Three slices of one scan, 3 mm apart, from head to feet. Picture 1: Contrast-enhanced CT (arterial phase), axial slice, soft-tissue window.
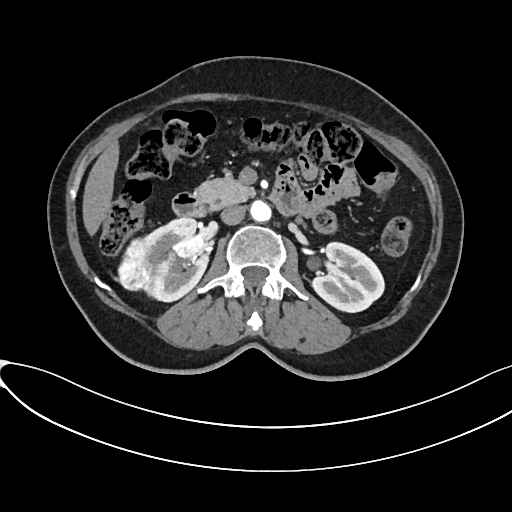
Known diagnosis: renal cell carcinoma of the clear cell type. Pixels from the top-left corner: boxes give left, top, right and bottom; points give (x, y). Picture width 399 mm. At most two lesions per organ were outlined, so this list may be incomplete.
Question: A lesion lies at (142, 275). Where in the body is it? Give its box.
Answer: Edge of the tumor in the right kidney, 4.2 × 3.6 cm; <box>120 239 167 290</box>.
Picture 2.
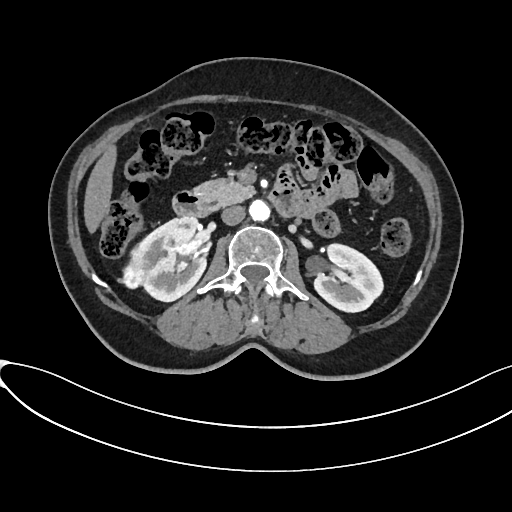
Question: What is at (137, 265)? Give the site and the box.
Answer: Outer part of the tumor in the right kidney, 3.3 × 2.5 cm; <box>123 247 155 288</box>.
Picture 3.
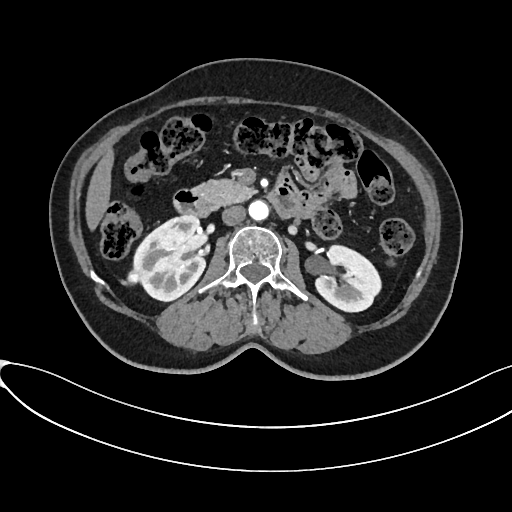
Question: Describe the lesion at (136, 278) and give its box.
Answer: Edge of the tumor in the right kidney, 1.4 cm in long axis; <box>127 270 144 282</box>.